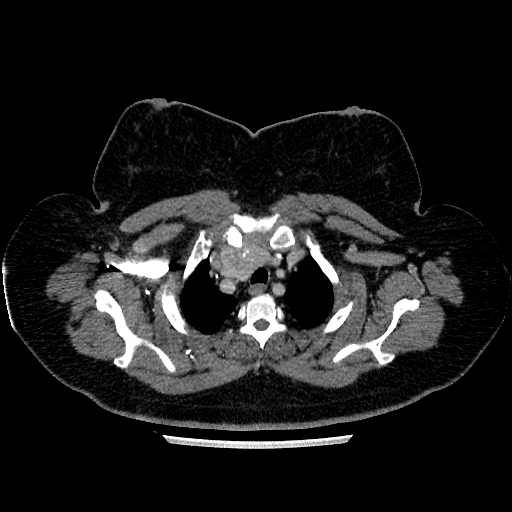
Picture 1: Contrast-enhanced CT (venous phase), axial slice, soft-tissue window.
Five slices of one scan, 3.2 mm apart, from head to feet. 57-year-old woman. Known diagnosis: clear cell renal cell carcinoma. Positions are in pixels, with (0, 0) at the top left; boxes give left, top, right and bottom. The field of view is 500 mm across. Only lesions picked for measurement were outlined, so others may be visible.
The picture shows a lesion in the thyroid, 50 mm in long axis; <box>220 246 269 280</box>.
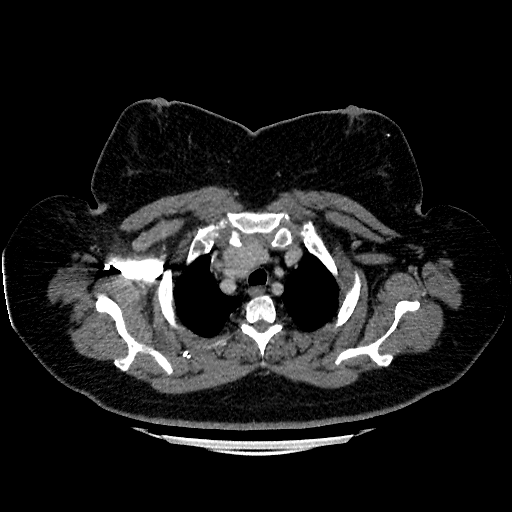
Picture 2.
A lesion in the thyroid is seen (48 mm in long axis); <box>223 245 268 277</box>.
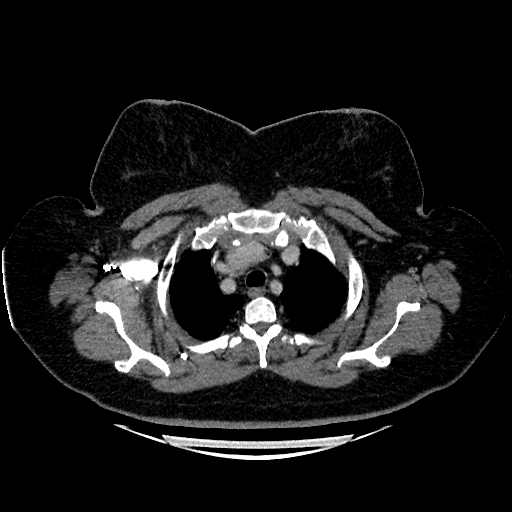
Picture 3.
Lesion in the thyroid: 40 × 23 mm; <box>226 243 265 270</box>.
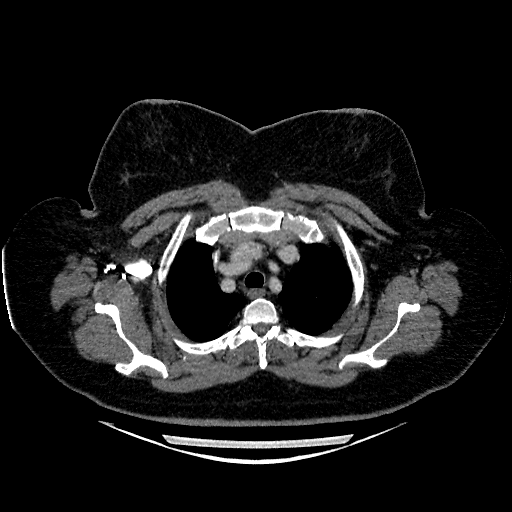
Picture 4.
A lesion in the thyroid is seen (33 × 18 mm); <box>230 242 261 262</box>.
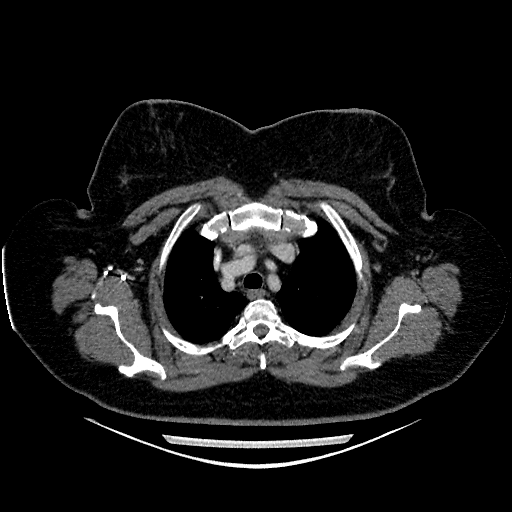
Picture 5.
Edge of the lesion in the thyroid: 20 mm in long axis; <box>235 244 254 256</box>.